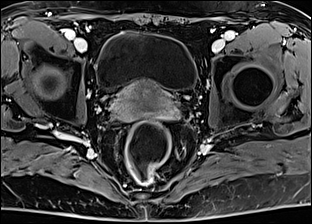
Post-contrast fat-suppressed T1-weighted MRI, axial slice.
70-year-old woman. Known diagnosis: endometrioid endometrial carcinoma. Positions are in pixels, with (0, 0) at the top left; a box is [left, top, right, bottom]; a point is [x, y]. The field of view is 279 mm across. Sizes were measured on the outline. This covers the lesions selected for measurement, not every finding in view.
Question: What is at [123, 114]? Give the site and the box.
Answer: Outer part of the uterus, 21 × 20 mm; box [116, 101, 137, 121].